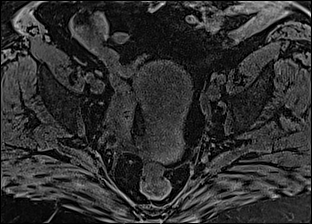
Picture 1: Post-contrast fat-suppressed T1-weighted MRI, axial slice.
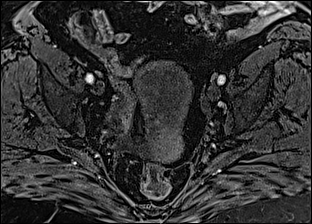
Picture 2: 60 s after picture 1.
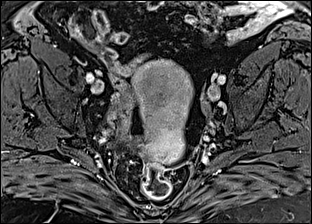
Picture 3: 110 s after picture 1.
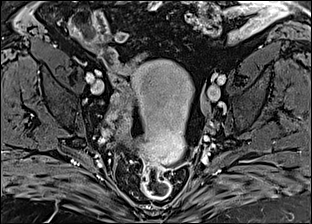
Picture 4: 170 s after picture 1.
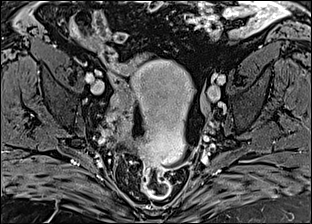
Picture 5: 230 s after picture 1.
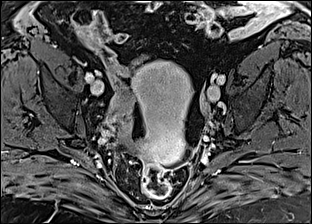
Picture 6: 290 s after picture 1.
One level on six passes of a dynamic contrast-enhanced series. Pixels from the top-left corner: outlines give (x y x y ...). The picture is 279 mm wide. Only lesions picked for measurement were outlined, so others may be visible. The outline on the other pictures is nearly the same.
The picture shows the uterus (wall and tumor together), 95 × 53 mm; outline (157 60 168 60 179 64 190 77 193 88 184 119 183 153 178 163 170 165 158 164 141 150 140 142 145 127 141 105 131 81 136 70).